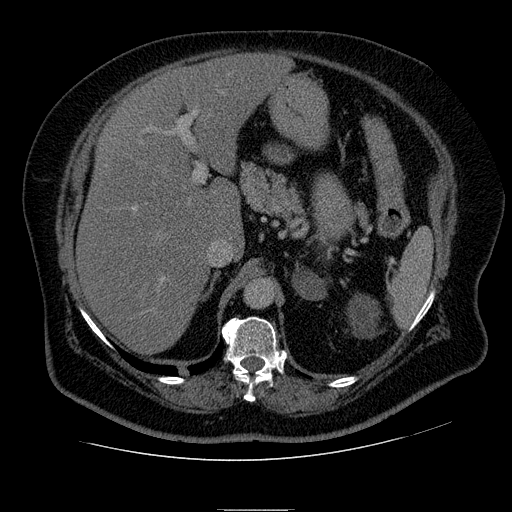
Picture 1: Contrast-enhanced CT, axial slice, soft-tissue window (W 450, L 110).
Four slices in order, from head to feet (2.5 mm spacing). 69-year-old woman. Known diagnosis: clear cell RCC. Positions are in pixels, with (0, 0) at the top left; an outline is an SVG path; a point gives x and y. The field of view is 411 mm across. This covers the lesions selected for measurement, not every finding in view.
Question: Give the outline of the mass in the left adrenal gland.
Answer: Outline M300 267H306L314 271L323 280L326 287V293L325 296L318 300H309L302 297L296 291L292 284L291 275L292 271Z, 33 × 22 mm, about 30 HU.
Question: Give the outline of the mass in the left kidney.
Answer: Outline M356 293H364L375 297L381 307V319L378 329L374 337L362 339L356 337L348 321V301Z, 38 × 29 mm, about 20 HU.
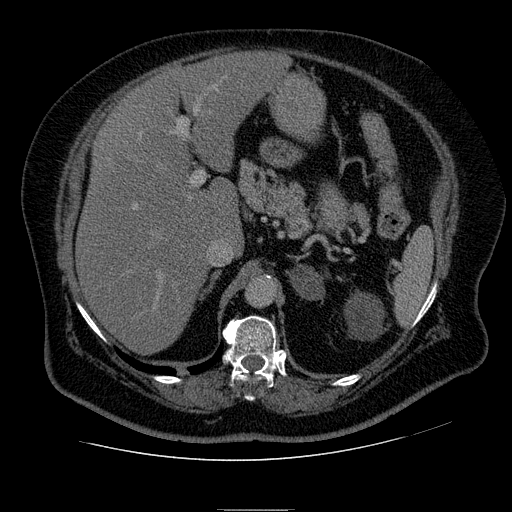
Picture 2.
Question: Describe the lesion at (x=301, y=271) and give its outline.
Answer: Mass in the left adrenal gland, 36 mm in long axis, averaging 30 HU; outline M298 264H306L311 266L322 280L325 291L324 296L319 300L314 301L300 296L291 283L289 278V270Z.
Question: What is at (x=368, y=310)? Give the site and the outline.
Answer: Mass in the left kidney, 42 × 34 mm, mean 25 HU; outline M362 290L376 295L385 312L384 325L380 334L365 341L357 340L351 335L344 315V306L352 293Z.
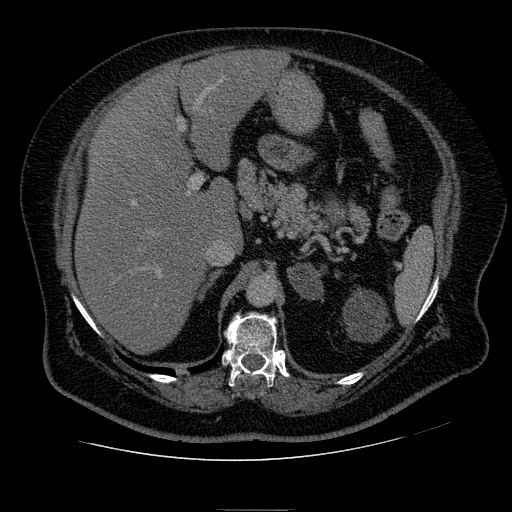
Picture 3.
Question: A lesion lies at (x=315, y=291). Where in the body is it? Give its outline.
Answer: Mass in the left adrenal gland, 37 × 25 mm, averaging 25 HU; outline M304 262L313 264L319 274L322 283V297L318 299H311L299 295L294 289L286 273L287 267Z.
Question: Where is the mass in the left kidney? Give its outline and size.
Answer: Outline M359 289H367L379 295L389 314L388 327L384 334L367 342L350 338L344 324V306L348 297Z, 44 × 37 mm, mean 20 HU.
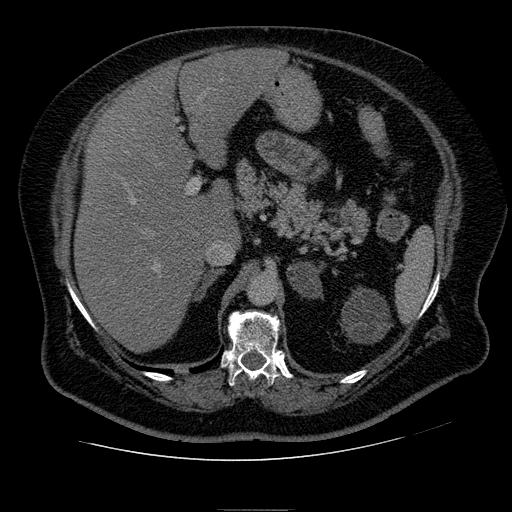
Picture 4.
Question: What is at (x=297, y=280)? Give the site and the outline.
Answer: Mass in the left adrenal gland, 35 mm in long axis, averaging 30 HU; outline M298 262H309L314 264L321 284L320 296L311 298L297 293L286 275V268L288 265Z.
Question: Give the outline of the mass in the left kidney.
Answer: Outline M359 288L373 289L385 298L391 321L385 336L372 343L364 344L350 340L342 325L343 305L347 297Z, 46 × 40 mm, about 25 HU.